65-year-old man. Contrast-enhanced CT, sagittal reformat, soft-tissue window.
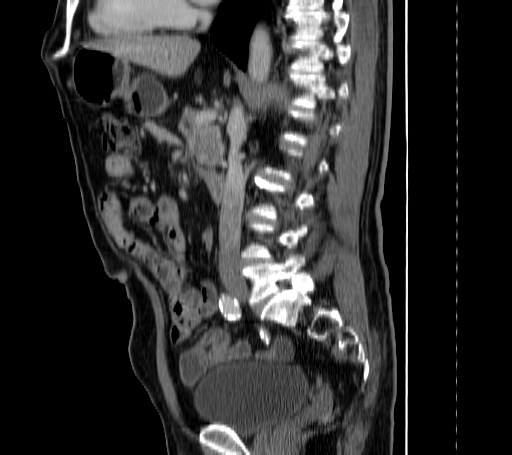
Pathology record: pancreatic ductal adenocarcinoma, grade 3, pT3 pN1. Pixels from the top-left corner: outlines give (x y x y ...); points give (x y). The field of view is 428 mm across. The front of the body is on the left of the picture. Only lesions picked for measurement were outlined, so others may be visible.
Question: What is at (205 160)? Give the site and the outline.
Answer: Tumor in the head of the pancreas, 36 × 28 mm; outline (206 126 218 126 219 127 216 130 222 138 220 145 223 155 221 160 215 162 214 166 208 167 205 164 198 163 195 156 192 154 191 151 198 147 192 144 198 139 199 135).